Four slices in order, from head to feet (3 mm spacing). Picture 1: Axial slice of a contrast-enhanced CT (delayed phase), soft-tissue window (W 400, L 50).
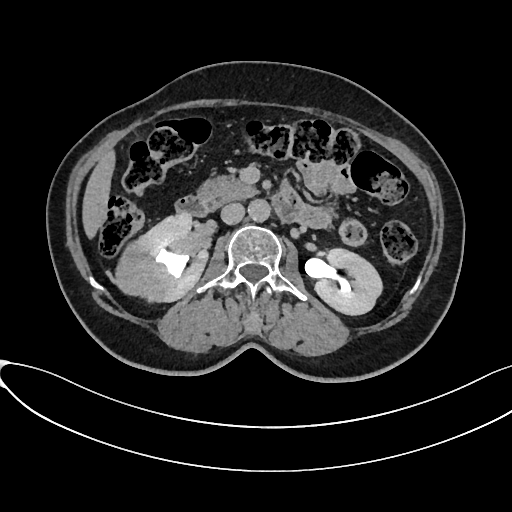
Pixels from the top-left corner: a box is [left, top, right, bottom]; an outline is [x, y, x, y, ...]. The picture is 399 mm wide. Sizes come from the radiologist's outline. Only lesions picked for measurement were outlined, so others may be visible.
FINDINGS: A mass in the right kidney is seen (52 × 37 mm, mean 90 HU); outline [135, 242, 142, 243, 150, 248, 156, 261, 164, 263, 174, 279, 174, 287, 169, 297, 156, 301, 146, 295, 130, 294, 119, 287, 117, 268, 126, 247].
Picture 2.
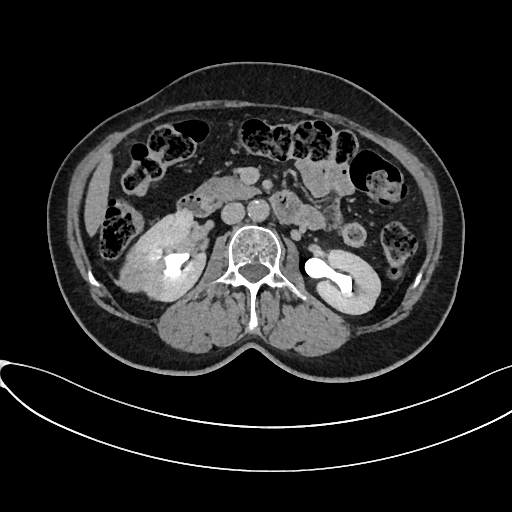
FINDINGS: The edge of the mass in the right kidney is seen (37 × 30 mm); outline [132, 259, 153, 260, 163, 276, 163, 290, 159, 294, 153, 295, 144, 290, 133, 292, 124, 289, 120, 280, 120, 273, 123, 265].
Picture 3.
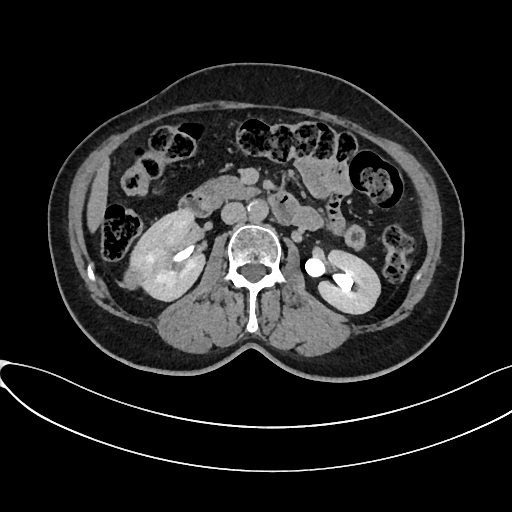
FINDINGS: The picture shows the outer part of the mass in the right kidney, 20 mm in long axis; outline [137, 266, 144, 268, 147, 276, 143, 284, 135, 287, 129, 287, 125, 285, 124, 274, 129, 267].
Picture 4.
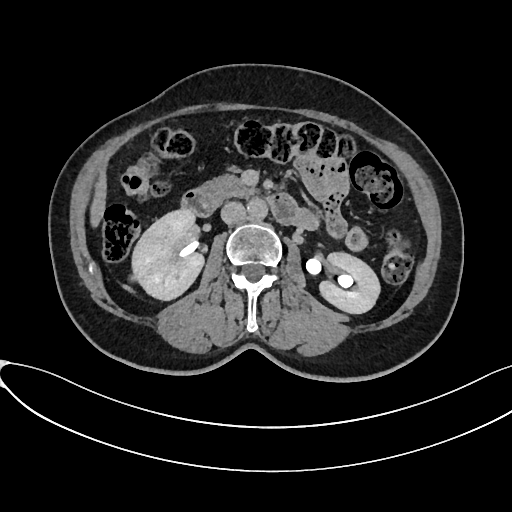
FINDINGS: The picture shows the edge of the mass in the right kidney, 7 mm in long axis; box [130, 274, 138, 282].
IMPRESSION: The mass in the right kidney proved to be renal cell carcinoma of the clear cell type.